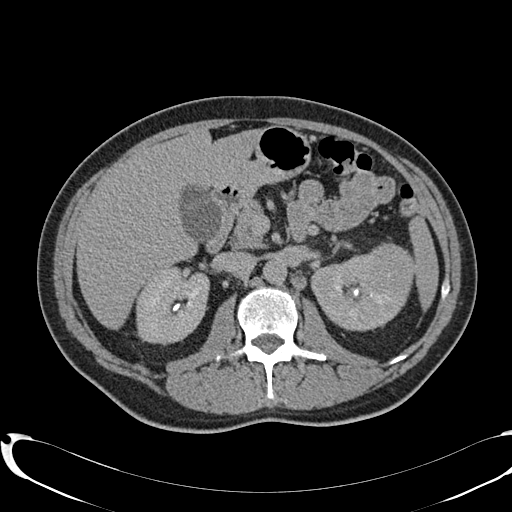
Picture 1: Axial slice of a contrast-enhanced CT (delayed phase), soft-tissue window (W 400, L 40), mean of 3 thin slices.
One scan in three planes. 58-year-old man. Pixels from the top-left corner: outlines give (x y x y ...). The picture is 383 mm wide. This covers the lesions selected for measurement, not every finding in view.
[{"finding": "retroperitoneal lymph node", "details": "12 × 11 mm, mean 55 HU", "outline": "(298 275 302 275 306 279 305 286 301 289 295 288 291 282 292 278)"}]
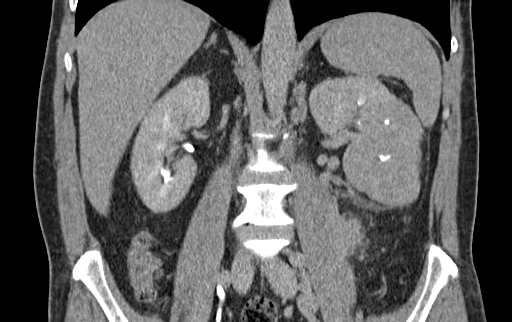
Picture 2: Coronal reformat of a contrast-enhanced CT (delayed phase), soft-tissue window (W 400, L 40).
[{"finding": "retroperitoneal lymph node", "details": "12 mm in short axis, averaging 50 HU", "outline": "(297 95 303 95 306 104 307 110 304 120 302 121 298 121 291 111 296 106 297 103 295 99)"}, {"finding": "outlined region in the left kidney", "details": "66 × 62 mm, averaging 70 HU", "outline": "(381 127 398 127 419 132 420 164 418 170 420 173 418 175 417 189 410 201 378 201 369 197 353 184 347 182 350 180 342 164 345 152 353 143 361 139 366 131)"}]
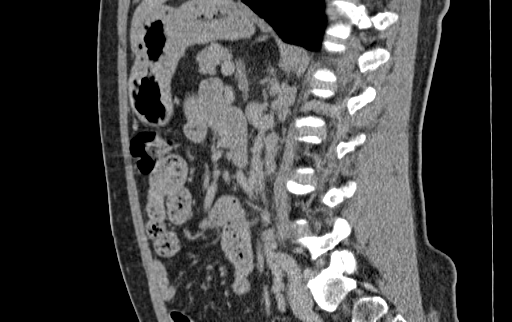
Picture 3: Sagittal reformat of a delayed-phase CT, soft-tissue window (W 400, L 40).
[{"finding": "retroperitoneal lymph node", "details": "10 mm in short axis, averaging 55 HU", "outline": "(279 95 283 95 287 98 289 111 286 117 281 121 279 120 275 110 277 96)"}]
Over the whole scan the retroperitoneal lymph node measures 13 × 11 × 20 mm (long axis, short axis, height), about 1.1 mL.